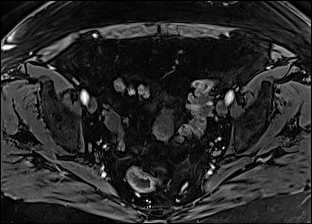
Picture 1: Post-contrast fat-suppressed T1-weighted MRI, axial slice.
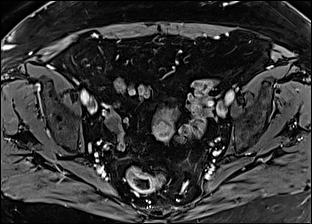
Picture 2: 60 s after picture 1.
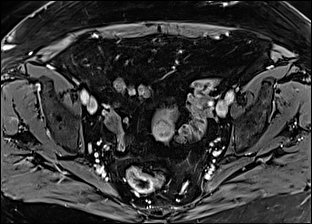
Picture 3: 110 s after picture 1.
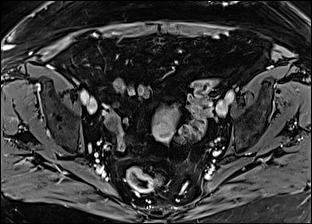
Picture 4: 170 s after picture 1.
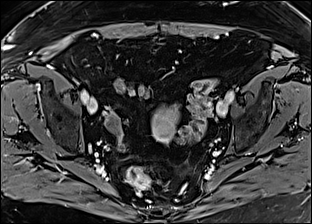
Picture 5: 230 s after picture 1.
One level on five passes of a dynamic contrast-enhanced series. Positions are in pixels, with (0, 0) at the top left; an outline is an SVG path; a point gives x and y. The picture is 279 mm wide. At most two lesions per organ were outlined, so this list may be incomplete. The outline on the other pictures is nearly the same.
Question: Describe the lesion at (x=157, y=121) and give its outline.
Answer: Tumor in the uterus, 2.7 × 2.2 cm; outline M156 115L167 116L172 118L174 122L175 132L168 142L159 141L153 136L152 121Z.
Compared with picture 1, the tumor in the uterus has a signal of 1.9× on picture 2, 2.2× on picture 3, 2.2× on picture 4 and 2.4× on picture 5.
Tissue diagnosis of the tumor in the uterus: endometrioid endometrial carcinoma.